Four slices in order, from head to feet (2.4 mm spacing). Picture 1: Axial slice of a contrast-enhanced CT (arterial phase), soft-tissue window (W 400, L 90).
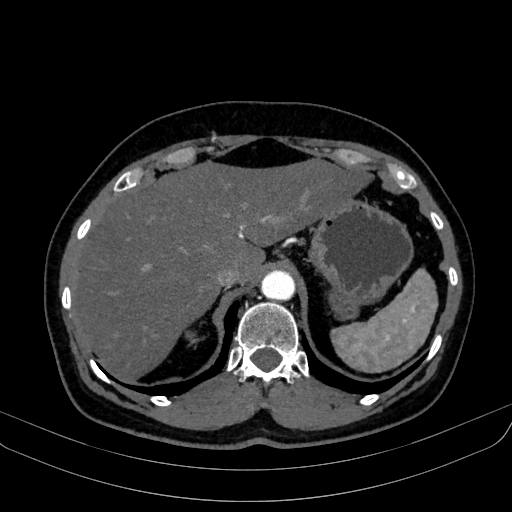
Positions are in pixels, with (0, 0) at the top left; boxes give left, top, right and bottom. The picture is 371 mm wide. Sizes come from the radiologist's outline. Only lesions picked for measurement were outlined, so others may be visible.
- Outer part of the tumor in the right kidney: 1.0 × 0.9 cm; <box>184 329 197 340</box>
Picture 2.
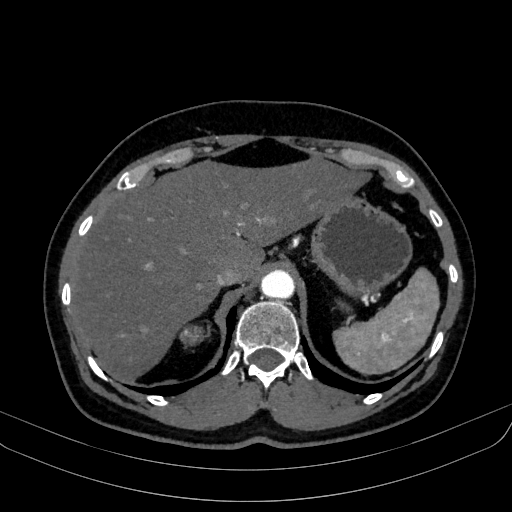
- Edge of the tumor in the right kidney: 2.0 × 1.6 cm; <box>179 324 205 346</box>
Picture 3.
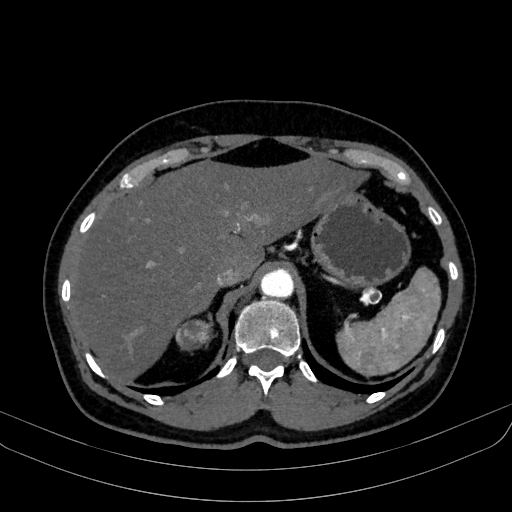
- Outer part of the tumor in the right kidney: 2.8 cm in long axis; <box>175 319 212 351</box>
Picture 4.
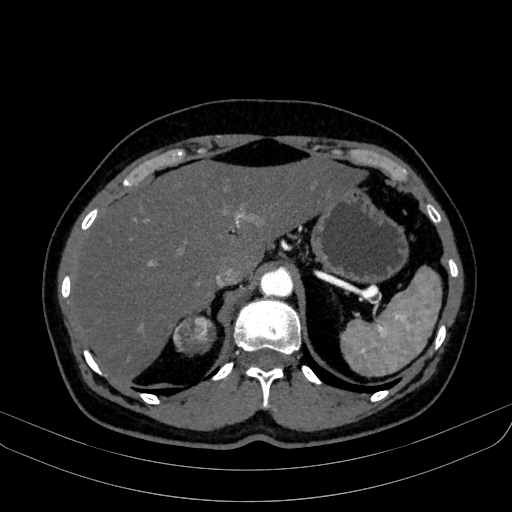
- Tumor in the right kidney: 3.3 × 2.8 cm, mean 60 HU; <box>173 316 215 355</box>
Tissue diagnosis of the tumor in the right kidney: clear cell RCC.